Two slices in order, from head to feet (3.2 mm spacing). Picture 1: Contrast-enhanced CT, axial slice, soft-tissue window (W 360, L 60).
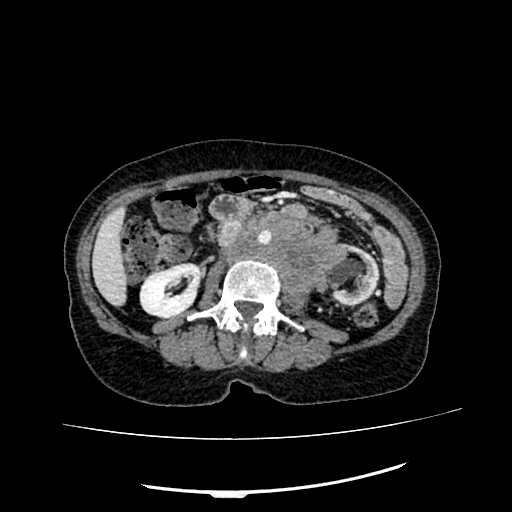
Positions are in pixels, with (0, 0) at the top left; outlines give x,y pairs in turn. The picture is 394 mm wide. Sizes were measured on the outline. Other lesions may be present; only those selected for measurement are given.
FINDINGS: A mass in the retroperitoneum is seen (94 × 60 mm); outline (275,212,308,222,314,235,324,229,334,232,337,243,346,248,347,255,330,270,324,292,319,292,313,288,306,295,297,295,283,291,274,268,251,260,229,263,225,257,226,251,239,240,246,224,252,218).
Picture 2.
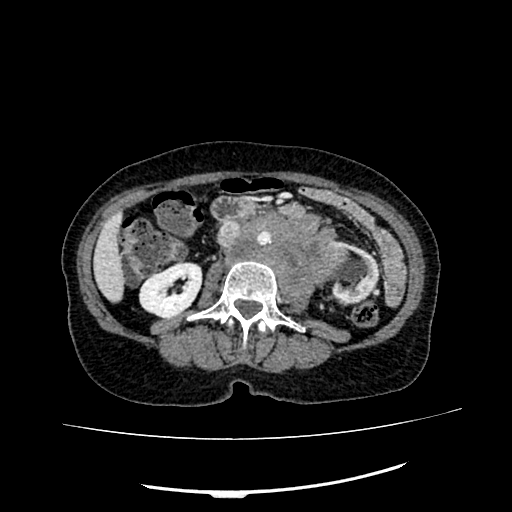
FINDINGS: Mass in the retroperitoneum: 90 × 68 mm; outline (270,211,290,218,306,215,317,217,320,221,319,228,332,230,336,234,342,258,324,284,313,288,307,300,298,303,286,301,280,295,270,267,254,259,229,261,226,259,227,249,245,220).